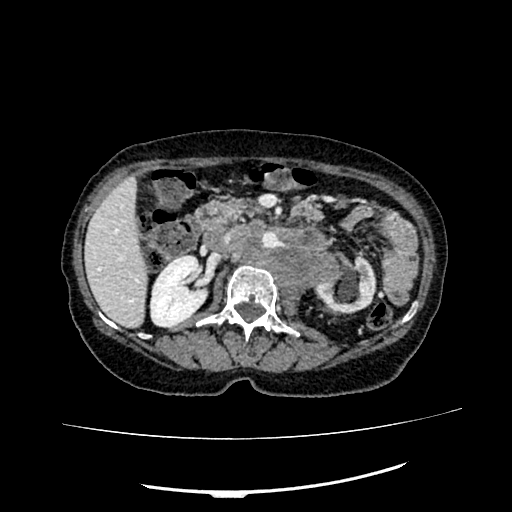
Picture 1: Axial slice of a contrast-enhanced CT, soft-tissue window (W 360, L 60).
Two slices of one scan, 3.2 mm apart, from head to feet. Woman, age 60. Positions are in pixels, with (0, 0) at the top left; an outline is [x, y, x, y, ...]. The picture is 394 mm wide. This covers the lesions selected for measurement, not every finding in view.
Retroperitoneal mass: 8.9 × 5.1 cm, about 70 HU; outline [261, 221, 271, 227, 315, 229, 322, 233, 326, 247, 337, 262, 338, 270, 311, 287, 297, 292, 286, 292, 270, 272, 246, 264, 239, 255, 228, 252, 227, 241, 234, 228].
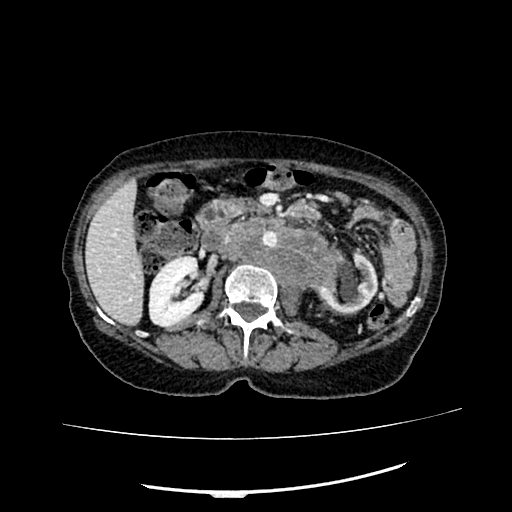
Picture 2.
Retroperitoneal mass: 9.4 × 5.0 cm, mean 75 HU; outline [252, 218, 275, 219, 296, 228, 316, 230, 325, 243, 340, 250, 343, 263, 321, 284, 294, 292, 283, 289, 266, 267, 230, 256, 225, 245, 225, 234, 231, 225].